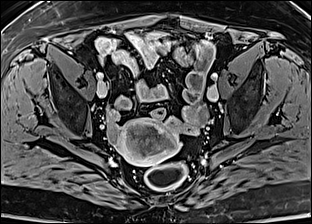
Picture 1: Post-contrast fat-suppressed T1-weighted MRI, axial slice. 279 mm wide.
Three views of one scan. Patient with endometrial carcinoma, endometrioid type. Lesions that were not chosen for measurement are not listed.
FINDINGS: The picture shows the tumor-bearing uterus, 57 mm in long axis.
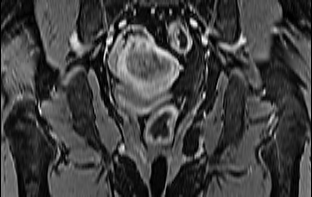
Picture 2: Coronal reformat of a post-contrast fat-suppressed T1-weighted MRI. 279 mm wide.
FINDINGS: The tumor-bearing uterus is seen (57 × 46 mm).
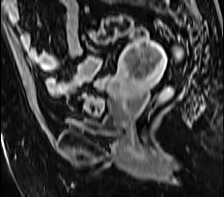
Picture 3: Post-contrast fat-suppressed T1-weighted MRI, sagittal reformat. 200 mm wide.
FINDINGS: Tumor-bearing uterus: 65 × 42 mm.
Whole tumor-bearing uterus: 57 × 44 mm across and 56 mm from top to bottom; volume about 66 mL.